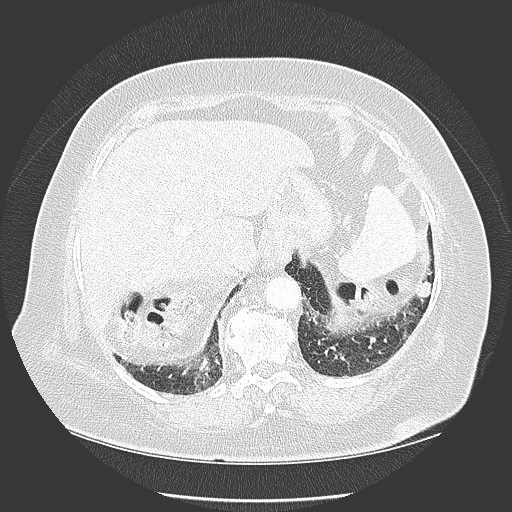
Picture 1: CT, axial slice, lung window.
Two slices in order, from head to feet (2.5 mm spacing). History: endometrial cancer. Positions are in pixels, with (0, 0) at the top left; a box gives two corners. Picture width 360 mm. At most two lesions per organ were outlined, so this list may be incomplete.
Measured lesion: Left pulmonary lesion: 13 × 10 mm; box x1=416 y1=282 x2=431 y2=297.
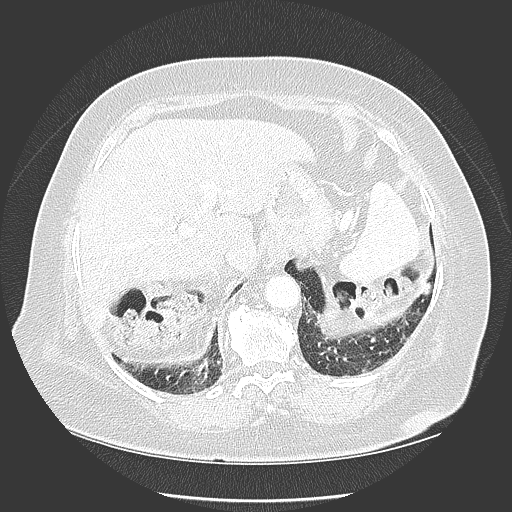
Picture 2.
The picture shows the outer part of the left pulmonary lesion, 9 × 5 mm; box x1=424 y1=282 x2=431 y2=294.